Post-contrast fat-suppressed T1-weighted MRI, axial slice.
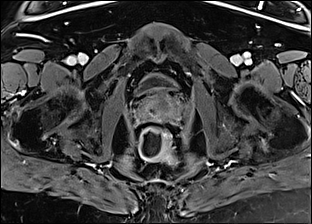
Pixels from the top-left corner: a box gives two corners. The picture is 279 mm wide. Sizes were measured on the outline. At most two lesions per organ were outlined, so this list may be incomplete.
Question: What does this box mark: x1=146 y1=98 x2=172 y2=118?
Answer: Edge of the uterus, 25 × 18 mm.